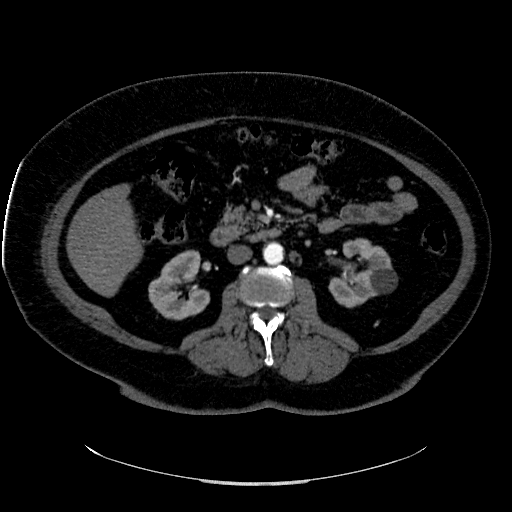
Picture 1: Axial slice of an arterial-phase CT, soft-tissue window (W 400, L 90), mean of 3 thin slices.
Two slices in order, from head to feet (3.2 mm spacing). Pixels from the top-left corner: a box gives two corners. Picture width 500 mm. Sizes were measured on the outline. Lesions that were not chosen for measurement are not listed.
Selected for measurement:
- Edge of the mass in the left kidney: 12 × 11 mm; box x1=344 y1=262 x2=355 y2=273
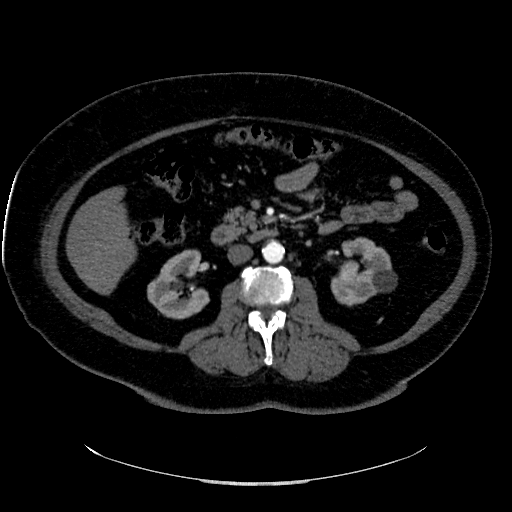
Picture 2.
- Mass in the left kidney: 24 mm in long axis, mean 105 HU; box x1=338 y1=260 x2=358 y2=282
Tissue diagnosis of the mass in the left kidney: clear cell renal cell carcinoma.